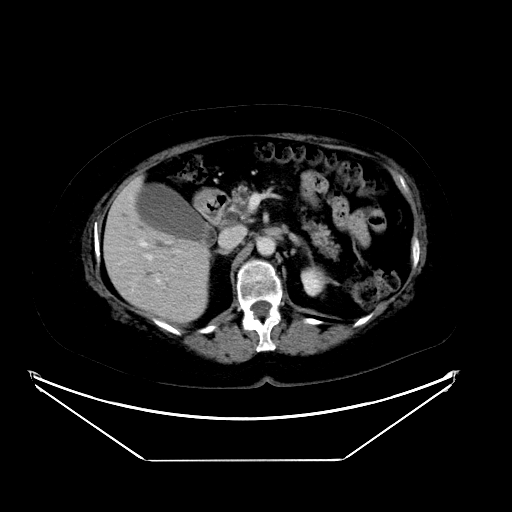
Picture 1: Contrast-enhanced CT, axial slice, soft-tissue window (W 300, L 70).
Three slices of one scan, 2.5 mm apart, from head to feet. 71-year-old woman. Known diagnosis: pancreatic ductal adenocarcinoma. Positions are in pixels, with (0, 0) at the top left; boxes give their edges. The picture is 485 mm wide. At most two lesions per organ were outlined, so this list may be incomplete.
The picture shows the outer part of the pancreatic head mass, 12 mm in long axis; box (left=234, top=203, right=245, bottom=210). A retroperitoneal lymph node is seen (9 mm in short axis, about 85 HU); box (left=265, top=227, right=284, bottom=236).
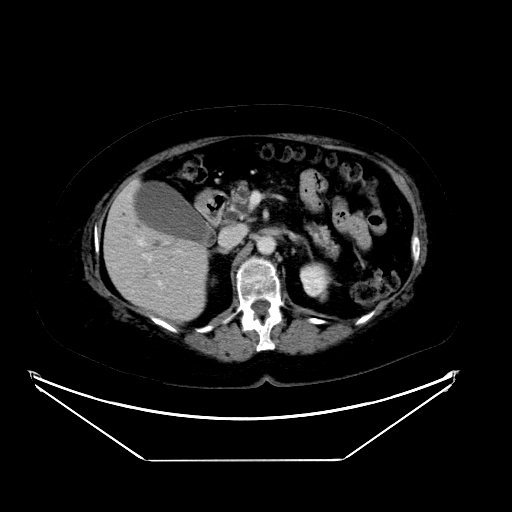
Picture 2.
Edge of the pancreatic head mass: 16 × 8 mm; box (left=234, top=203, right=247, bottom=213). Retroperitoneal lymph node: 7 mm in short axis, averaging 85 HU; box (left=259, top=229, right=282, bottom=236).
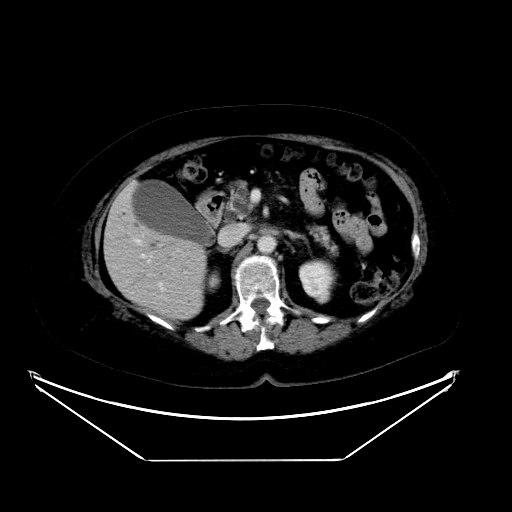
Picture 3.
The picture shows the edge of the pancreatic head mass, 19 mm in long axis; box (left=233, top=198, right=247, bottom=214). Retroperitoneal lymph node: 8 mm in short axis, averaging 75 HU; box (left=260, top=226, right=280, bottom=235).